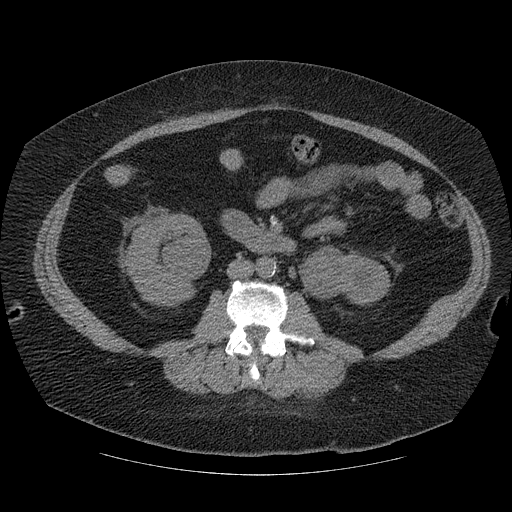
Picture 1: Axial slice of a CT, soft-tissue window (W 400, L 40).
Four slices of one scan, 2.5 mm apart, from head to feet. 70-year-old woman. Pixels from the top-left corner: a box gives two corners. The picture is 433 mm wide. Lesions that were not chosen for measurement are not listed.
[{"finding": "mass in the left kidney", "details": "4.5 cm in long axis, averaging 20 HU", "box": "x1=301 y1=248 x2=344 y2=298"}]
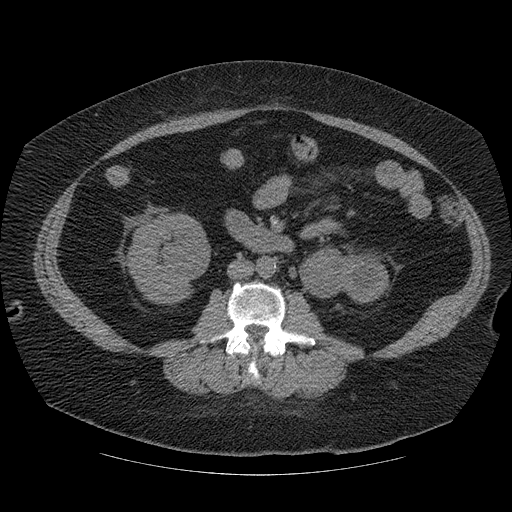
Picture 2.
[{"finding": "mass in the left kidney", "details": "4.3 cm in long axis, averaging 25 HU", "box": "x1=301 y1=249 x2=343 y2=297"}]
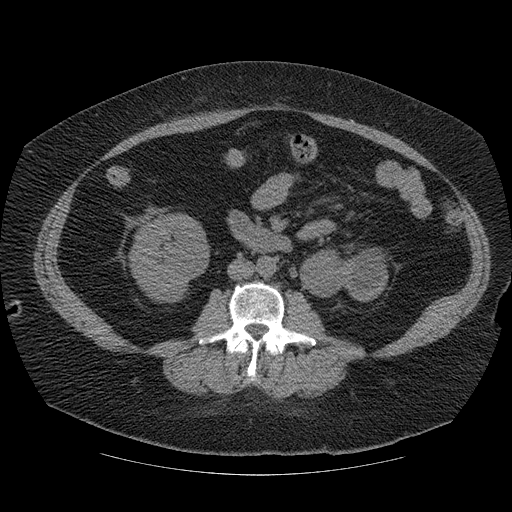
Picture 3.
[{"finding": "mass in the left kidney", "details": "4.0 × 3.6 cm, about 25 HU", "box": "x1=301 y1=250 x2=342 y2=296"}]
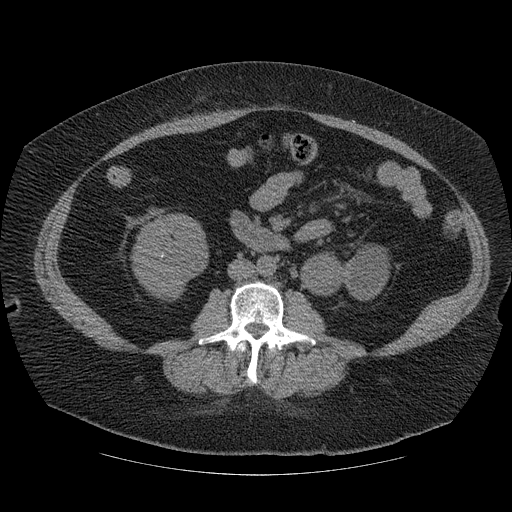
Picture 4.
[{"finding": "mass in the left kidney", "details": "3.8 × 3.7 cm, averaging 25 HU", "box": "x1=301 y1=253 x2=342 y2=295"}]
Tissue diagnosis of the mass in the left kidney: renal cell carcinoma of the clear cell type.